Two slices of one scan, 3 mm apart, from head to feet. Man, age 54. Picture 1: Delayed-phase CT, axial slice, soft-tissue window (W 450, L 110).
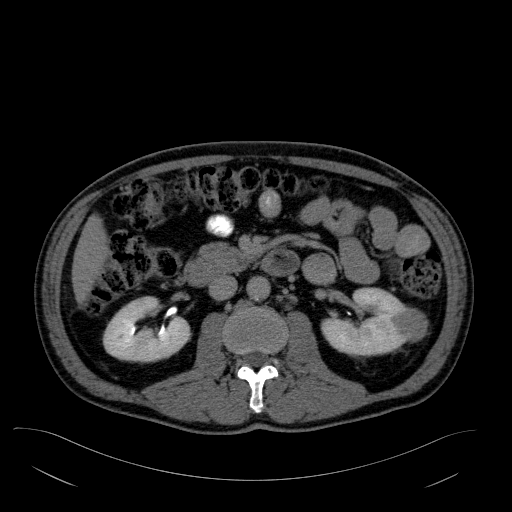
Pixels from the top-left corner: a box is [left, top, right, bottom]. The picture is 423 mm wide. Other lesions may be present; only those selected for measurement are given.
[{"finding": "mass in the left kidney", "details": "3.4 cm in long axis, averaging 70 HU", "box": "[391, 307, 429, 341]"}]
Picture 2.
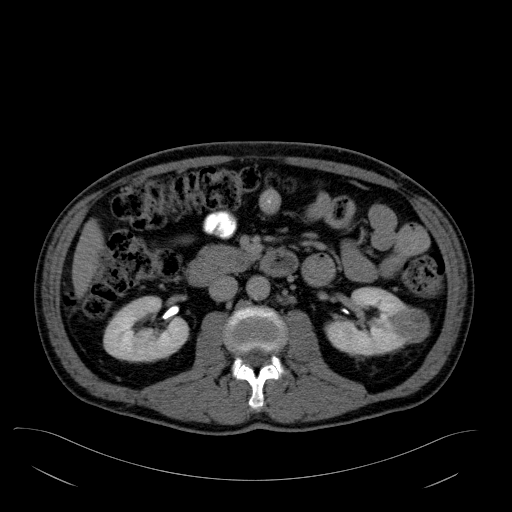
[{"finding": "mass in the left kidney", "details": "3.6 cm in long axis, averaging 70 HU", "box": "[389, 307, 429, 342]"}]
The mass in the left kidney proved to be clear cell renal cell carcinoma.